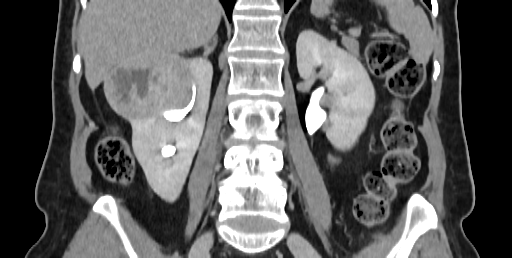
Coronal reformat of a contrast-enhanced CT (delayed phase), soft-tissue window (W 400, L 50).
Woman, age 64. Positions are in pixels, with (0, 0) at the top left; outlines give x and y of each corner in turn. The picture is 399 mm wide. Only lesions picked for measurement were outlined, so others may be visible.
- Mass in the right kidney: 72 × 52 mm, averaging 80 HU; <outline>145 50 162 50 166 54 179 56 191 62 195 79 191 90 191 99 186 107 158 111 159 113 163 114 162 116 146 120 131 120 116 113 107 99 104 89 105 77 109 71 119 64 119 61 123 58 139 53</outline>
Pathology of the mass in the right kidney: renal cell carcinoma of the clear cell type.